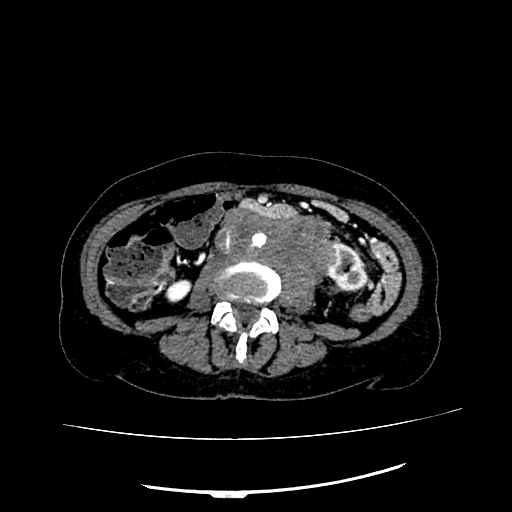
Picture 1: Contrast-enhanced CT, axial slice, soft-tissue window (W 300, L 70).
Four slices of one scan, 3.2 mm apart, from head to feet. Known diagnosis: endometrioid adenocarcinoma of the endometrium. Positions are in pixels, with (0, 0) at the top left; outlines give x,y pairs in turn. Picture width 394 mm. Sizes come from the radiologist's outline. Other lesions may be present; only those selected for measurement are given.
- Mass in the retroperitoneum: 9.0 × 6.2 cm, averaging 65 HU; outline (234,210,246,210,274,220,314,215,329,223,329,236,335,251,334,259,327,267,322,279,316,284,314,291,305,294,295,294,283,287,278,275,271,269,251,261,233,263,226,260,224,253,228,242,228,232,224,222,225,216)
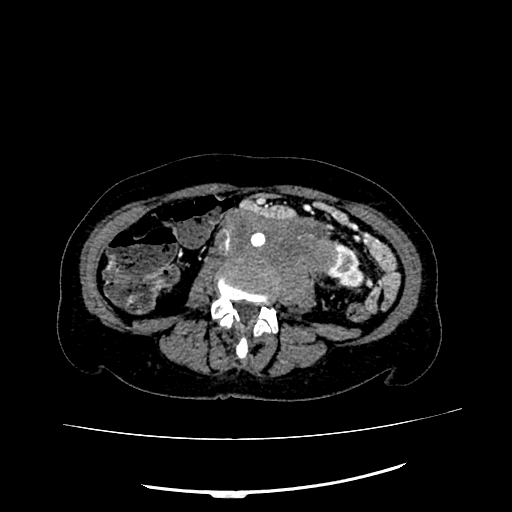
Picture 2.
- Mass in the retroperitoneum: 8.8 cm in long axis, mean 65 HU; outline (241,212,274,221,312,217,326,228,335,245,335,256,320,276,283,279,264,266,235,262,226,257,227,221,233,214)
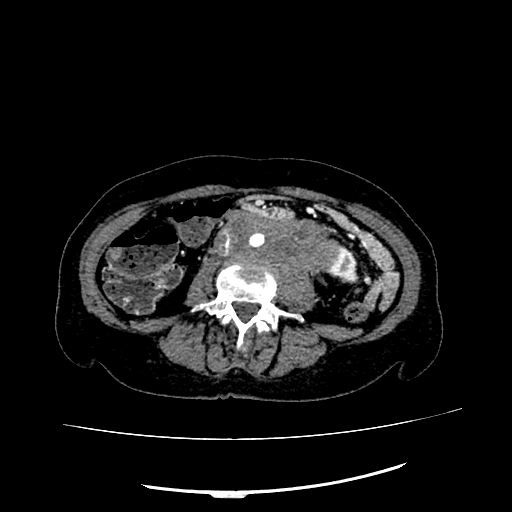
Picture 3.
- Mass in the retroperitoneum: 8.7 × 4.4 cm, mean 70 HU; outline (245,214,278,223,311,219,324,235,334,241,337,250,333,261,326,269,283,279,266,266,229,258,225,251,228,227,233,218)
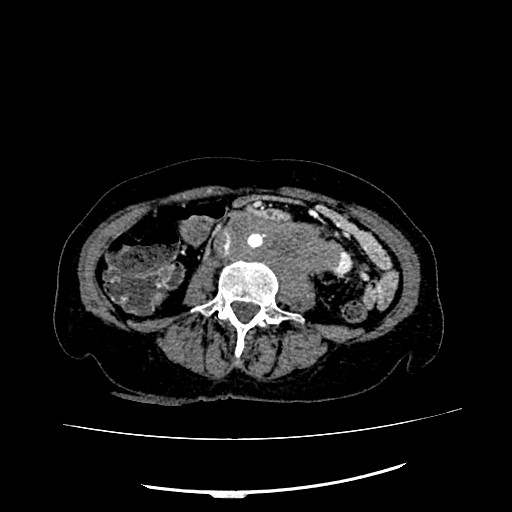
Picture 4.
- Mass in the retroperitoneum: 8.7 × 4.4 cm, about 70 HU; outline (245,214,258,215,280,223,310,224,319,230,323,239,336,242,338,247,337,259,328,270,281,276,262,262,239,261,229,258,226,247,229,227,233,218)